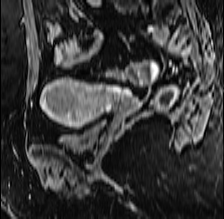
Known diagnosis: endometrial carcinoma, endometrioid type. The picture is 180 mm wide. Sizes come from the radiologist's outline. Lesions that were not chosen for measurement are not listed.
- Uterus (wall and tumor together): 56 × 38 mm
Post-contrast fat-suppressed T1-weighted MRI, sagittal reformat.